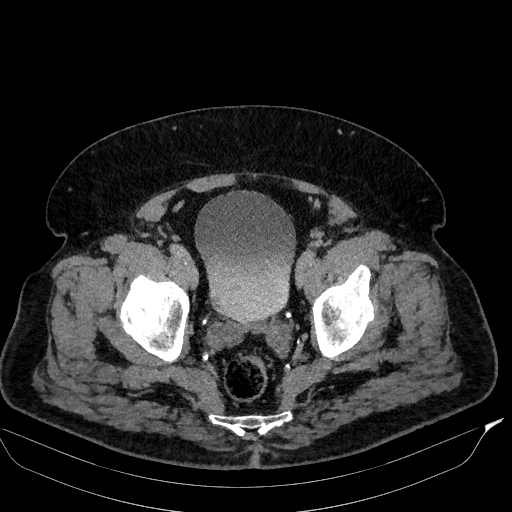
Picture 1: Axial slice of a delayed-phase CT, soft-tissue window (W 350, L 50).
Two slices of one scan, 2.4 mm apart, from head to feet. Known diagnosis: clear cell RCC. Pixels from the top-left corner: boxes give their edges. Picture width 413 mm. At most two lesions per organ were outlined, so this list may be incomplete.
Selected for measurement: Edge of the lesion in the urinary bladder: 13 × 10 mm; box (left=211, top=294, right=223, bottom=308).
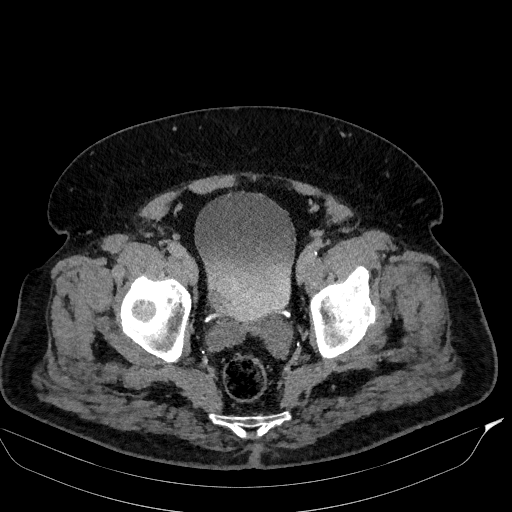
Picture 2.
The picture shows a lesion in the urinary bladder, 18 × 15 mm; box (left=209, top=290, right=227, bottom=309).